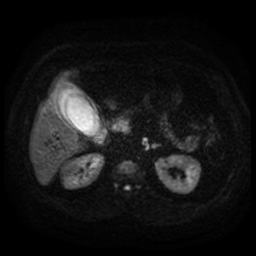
Picture 1: Axial slice of a diffusion-weighted MRI (b = 600). 380 mm wide.
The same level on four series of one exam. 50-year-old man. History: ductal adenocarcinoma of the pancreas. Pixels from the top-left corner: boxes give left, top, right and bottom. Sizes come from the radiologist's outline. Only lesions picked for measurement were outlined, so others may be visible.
FINDINGS: Mass in the head of the pancreas: 2.7 cm in long axis; <box>112 119 128 131</box>.
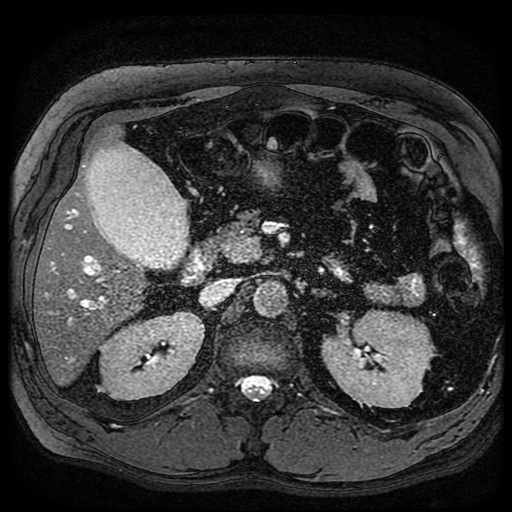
Picture 2: Axial slice of a fat-suppressed balanced steady-state MRI. 330 mm wide.
FINDINGS: Mass in the head of the pancreas: 2.6 × 1.8 cm; <box>221 236 260 262</box>.
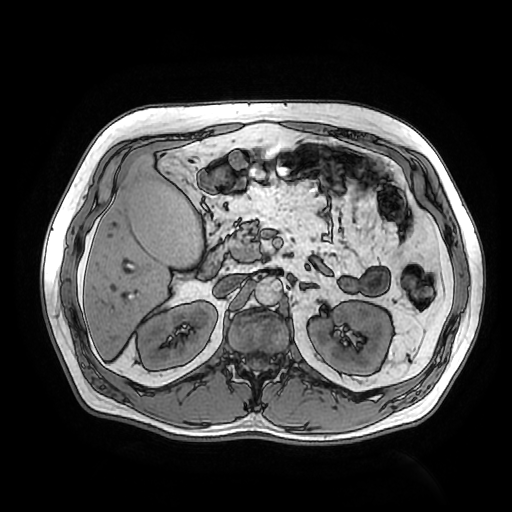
Picture 3: Opposed-phase T1-weighted MRI, axial slice. 420 mm wide.
FINDINGS: Mass in the head of the pancreas: 2.4 × 1.7 cm; <box>230 240 256 262</box>.
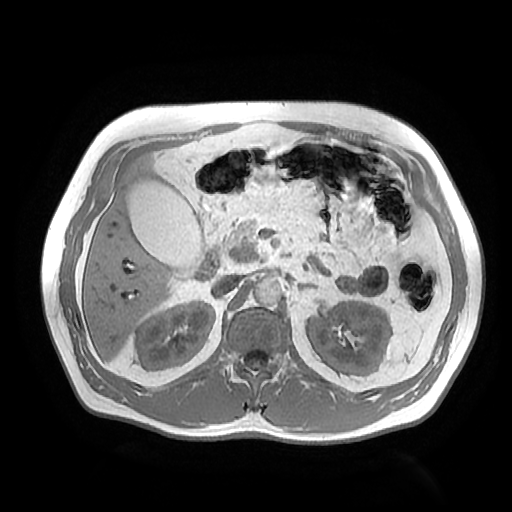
Picture 4: In-phase T1-weighted MRI, axial slice. 420 mm wide.
FINDINGS: A mass in the head of the pancreas is seen (2.7 × 1.8 cm); <box>230 240 258 263</box>.